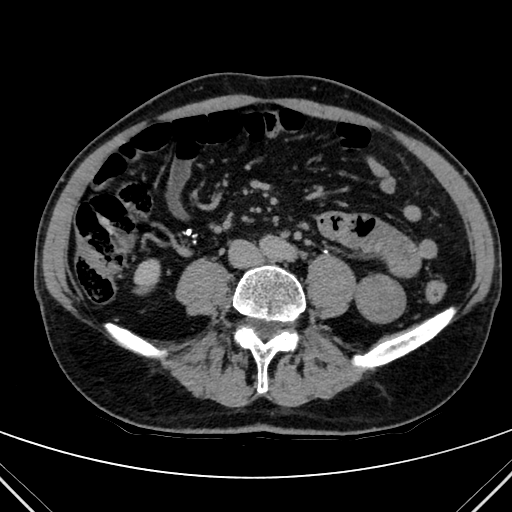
Picture 1: Axial slice of a contrast-enhanced CT (delayed phase), soft-tissue window (W 350, L 50).
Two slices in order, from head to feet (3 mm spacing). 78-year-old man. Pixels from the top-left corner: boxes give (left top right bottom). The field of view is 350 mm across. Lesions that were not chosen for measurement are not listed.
- Tumor in the left kidney: 36 mm in long axis; box (355 274 405 322)
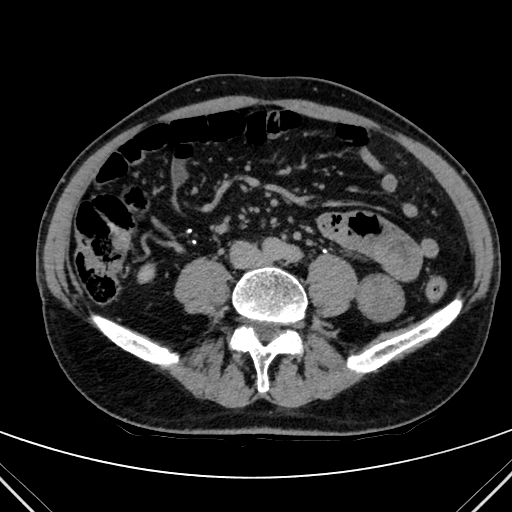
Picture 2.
- Tumor in the left kidney: 35 × 32 mm; box (356 273 404 321)
Pathology of the tumor in the left kidney: clear cell RCC.